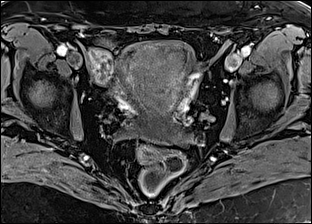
Picture 1: Axial slice of a post-contrast fat-suppressed T1-weighted MRI.
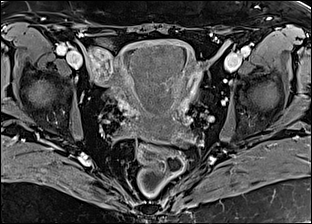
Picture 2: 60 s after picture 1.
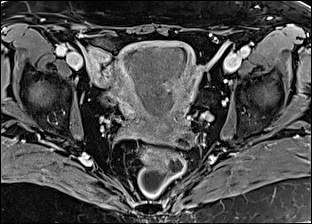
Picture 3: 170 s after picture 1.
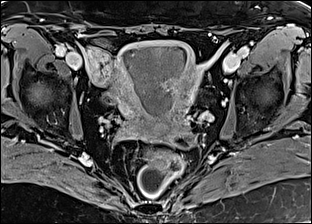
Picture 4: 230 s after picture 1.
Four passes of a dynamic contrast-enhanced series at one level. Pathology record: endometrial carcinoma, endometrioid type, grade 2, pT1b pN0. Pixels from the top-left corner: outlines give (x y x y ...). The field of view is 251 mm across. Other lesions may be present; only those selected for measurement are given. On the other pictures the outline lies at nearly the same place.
- Uterus (wall and tumor together): 8.3 × 6.8 cm; outline (178 40 191 47 195 57 195 69 172 136 156 138 144 133 121 96 116 80 116 60 123 46 143 41)